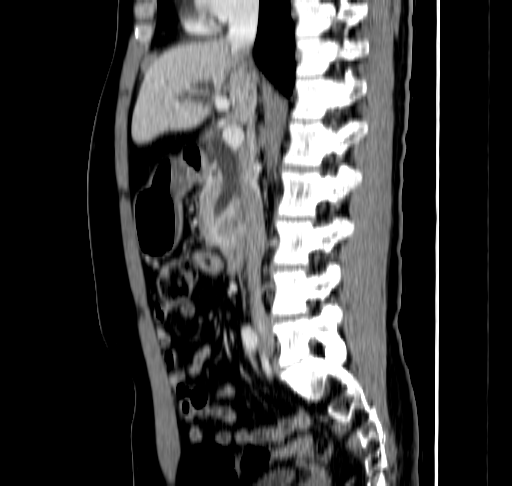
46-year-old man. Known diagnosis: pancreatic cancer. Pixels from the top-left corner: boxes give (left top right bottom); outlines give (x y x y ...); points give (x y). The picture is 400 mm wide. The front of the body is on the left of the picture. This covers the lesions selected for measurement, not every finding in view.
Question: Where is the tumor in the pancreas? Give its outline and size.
Answer: Outline (222 218 240 218 236 224 238 228 230 235 218 235 217 231), 22 × 14 mm.
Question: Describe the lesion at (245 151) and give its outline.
Answer: Perihepatic lymph node (part 1 of 2), 11 mm in short axis; outline (238 147 249 148 249 161 246 167 249 171 247 172 241 171 236 155).
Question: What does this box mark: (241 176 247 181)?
Answer: Perihepatic lymph node (part 2 of 2), 4 mm in short axis.
Contrast-enhanced CT, sagittal reformat, soft-tissue window (W 300, L 70).